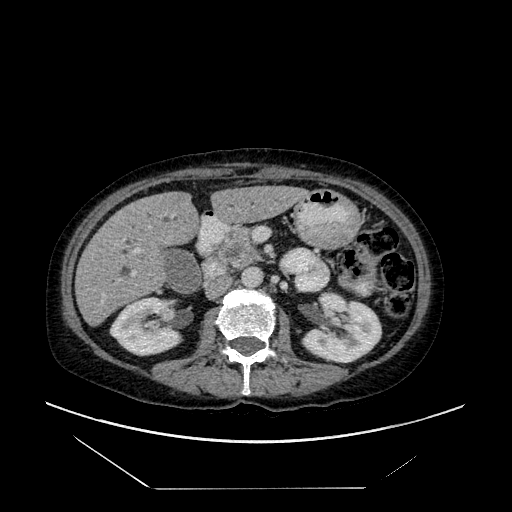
Axial slice of a contrast-enhanced CT (venous phase), soft-tissue window.
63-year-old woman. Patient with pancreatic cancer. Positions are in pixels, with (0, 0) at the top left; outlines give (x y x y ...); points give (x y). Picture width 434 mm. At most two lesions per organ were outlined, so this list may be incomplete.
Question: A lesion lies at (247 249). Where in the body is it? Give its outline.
Answer: Tumor in the pancreas, 3.6 cm in long axis; outline (244 227 247 228 249 232 248 239 251 244 258 252 258 258 255 263 237 268 231 266 228 261 220 259 219 253 231 237 235 229).